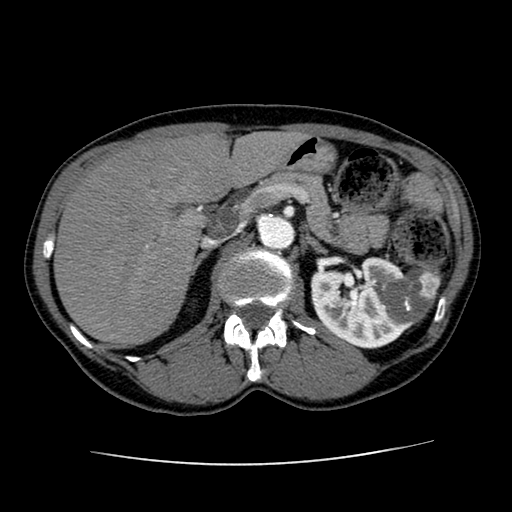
Picture 1: Contrast-enhanced CT, axial slice, soft-tissue window (W 400, L 90).
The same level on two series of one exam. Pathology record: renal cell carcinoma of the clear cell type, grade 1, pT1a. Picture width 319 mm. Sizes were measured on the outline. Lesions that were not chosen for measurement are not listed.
Selected for measurement: Left renal mass: 43 × 31 mm, about 65 HU.
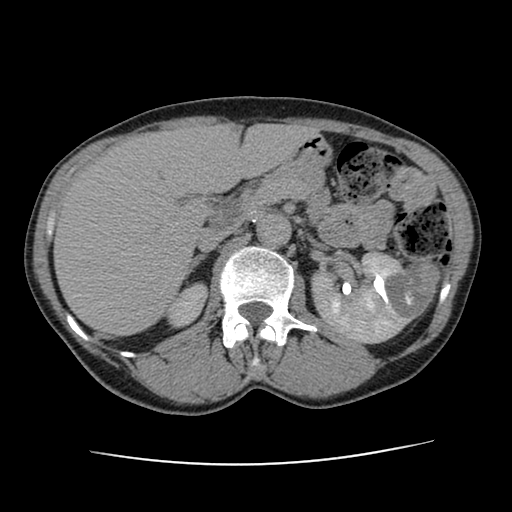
Picture 2: Axial slice of a delayed-phase CT, soft-tissue window (W 400, L 50).
A left renal mass is seen (40 × 32 mm, averaging 45 HU).
The left renal mass measures 65 HU on picture 1 and 45 HU on picture 2 (delayed phase).